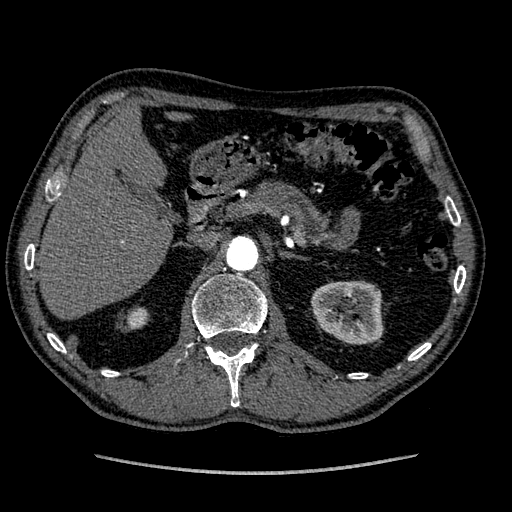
Picture 1: Axial slice of a CT, soft-tissue window.
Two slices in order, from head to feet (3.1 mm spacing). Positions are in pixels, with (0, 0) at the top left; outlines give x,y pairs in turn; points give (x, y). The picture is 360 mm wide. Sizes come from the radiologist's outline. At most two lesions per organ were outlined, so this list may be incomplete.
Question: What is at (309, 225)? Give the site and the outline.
Answer: Outlined region in the pancreas, 59 mm in long axis; outline (273,180,300,189,320,214,325,224,323,235,311,238,290,212,276,209,261,201,255,191,257,184).
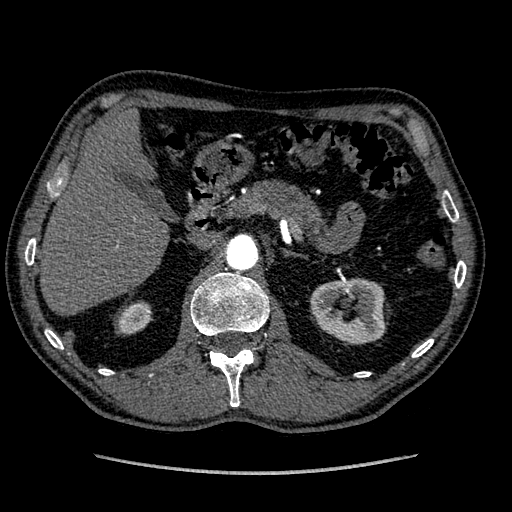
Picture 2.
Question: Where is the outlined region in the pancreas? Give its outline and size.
Answer: Outline (266,180,281,180,306,194,320,213,321,225,318,232,311,235,304,233,291,216,257,198,253,192,254,184), 57 × 20 mm.